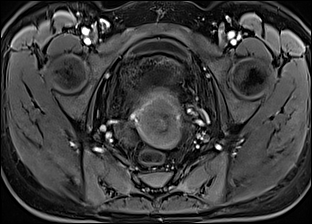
Picture 1: Post-contrast fat-suppressed T1-weighted MRI, oblique axial slice.
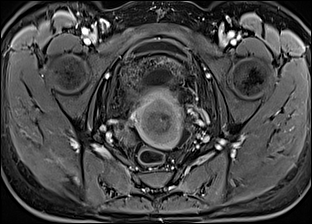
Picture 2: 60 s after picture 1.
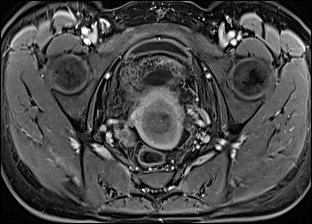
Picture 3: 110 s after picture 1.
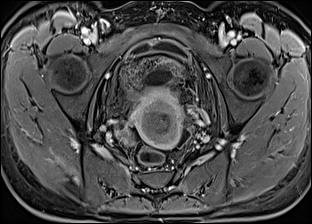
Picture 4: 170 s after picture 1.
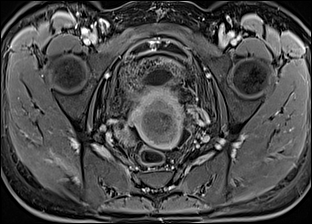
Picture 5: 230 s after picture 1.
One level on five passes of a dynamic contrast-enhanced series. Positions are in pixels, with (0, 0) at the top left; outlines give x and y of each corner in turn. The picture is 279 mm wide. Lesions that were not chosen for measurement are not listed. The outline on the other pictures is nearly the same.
- Uterus (wall and tumor together): 5.5 × 4.7 cm; <outline>158 89 171 91 183 112 180 138 173 147 166 149 155 147 143 140 132 120 142 96</outline>
Tissue diagnosis of the tumor in the uterus: endometrial carcinoma, endometrioid type.